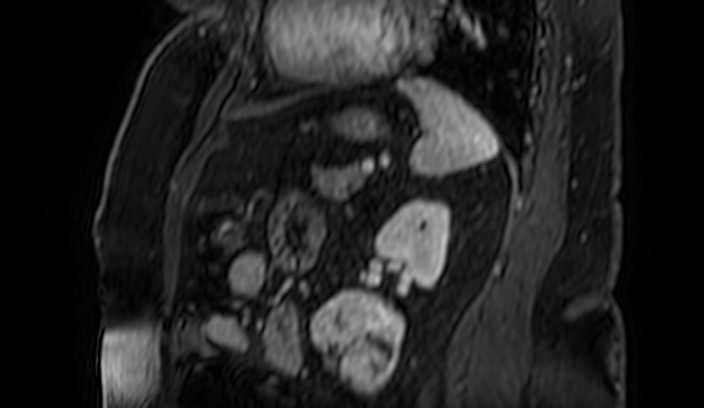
Sagittal reformat of a post-contrast fat-suppressed T1-weighted MRI.
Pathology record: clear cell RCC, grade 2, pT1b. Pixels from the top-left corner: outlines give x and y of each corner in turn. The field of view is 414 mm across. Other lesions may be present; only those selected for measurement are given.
Selected for measurement: The picture shows a mass in the left kidney, 65 × 48 mm; <outline>347 288 361 288 384 296 388 301 386 312 395 334 393 343 397 355 394 368 384 384 366 397 356 394 335 372 322 367 313 343 311 325 313 317 333 293</outline>.